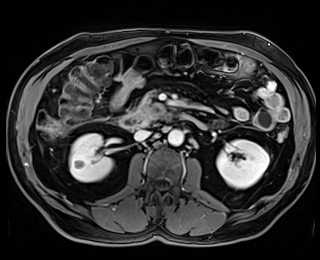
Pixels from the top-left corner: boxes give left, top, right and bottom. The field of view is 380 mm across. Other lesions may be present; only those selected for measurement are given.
Edge of the tumor in the head of the pancreas: 12 × 10 mm; <box>152 105 161 113</box>.
Axial slice of a post-contrast fat-suppressed T1-weighted MRI.